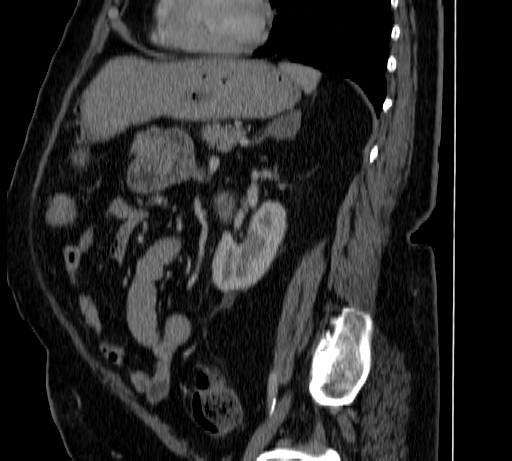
TECHNIQUE: Sagittal reformat of a contrast-enhanced CT, soft-tissue window.
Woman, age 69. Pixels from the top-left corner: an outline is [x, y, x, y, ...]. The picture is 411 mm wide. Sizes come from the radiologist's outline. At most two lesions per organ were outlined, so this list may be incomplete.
FINDINGS: A left adrenal mass is seen (35 × 20 mm); outline [292, 109, 300, 109, 301, 123, 294, 136, 277, 139, 263, 133, 266, 125, 272, 119].